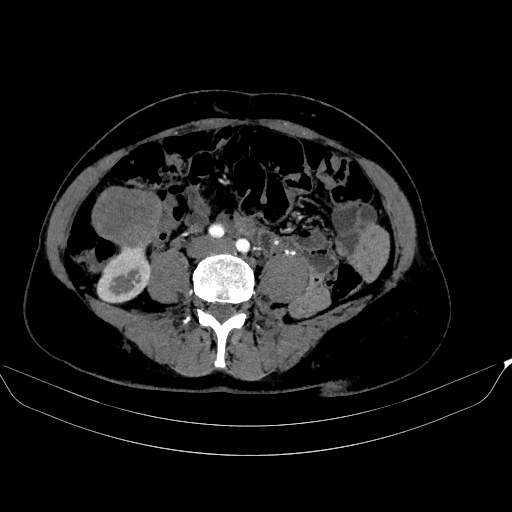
Contrast-enhanced CT (arterial phase), axial slice, soft-tissue window (W 300, L 70).
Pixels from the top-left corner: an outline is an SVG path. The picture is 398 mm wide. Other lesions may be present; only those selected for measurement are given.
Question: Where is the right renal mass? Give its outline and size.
Answer: Outline M111 186L149 192L158 197L162 208L161 214L150 242L143 245H131L109 239L97 232L93 224L92 214L96 201L104 189Z, 56 × 47 mm.
Pathology of the right renal mass: clear cell renal cell carcinoma.